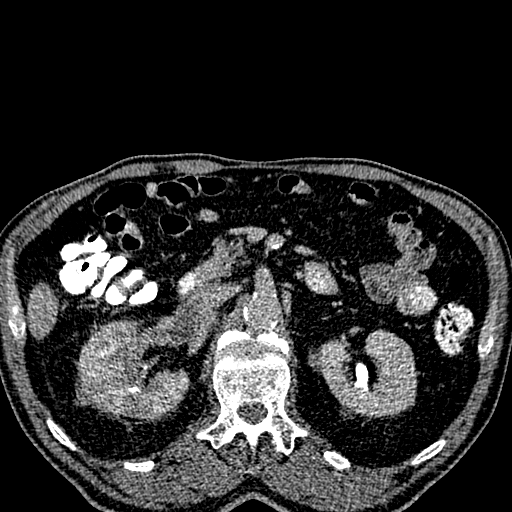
Picture 1: Axial slice of a delayed-phase CT, soft-tissue window (W 300, L 70).
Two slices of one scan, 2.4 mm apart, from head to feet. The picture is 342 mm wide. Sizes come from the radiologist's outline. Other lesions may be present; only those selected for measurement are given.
Region outlined for the tumor in the right kidney: 9.0 × 7.0 cm.
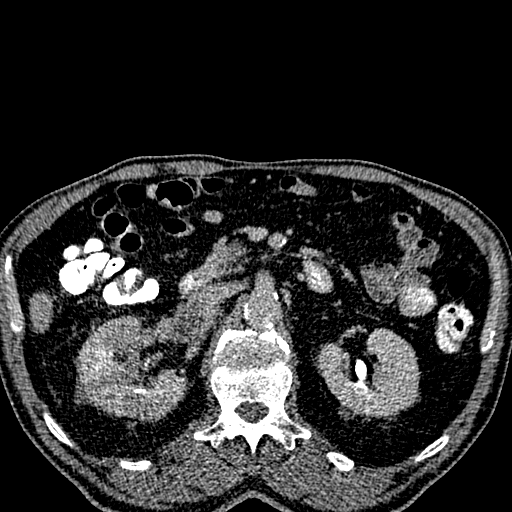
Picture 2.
Region outlined for the tumor in the right kidney: 9.6 × 7.4 cm.
Tissue diagnosis of the tumor in the right kidney: renal cell carcinoma of the clear cell type.